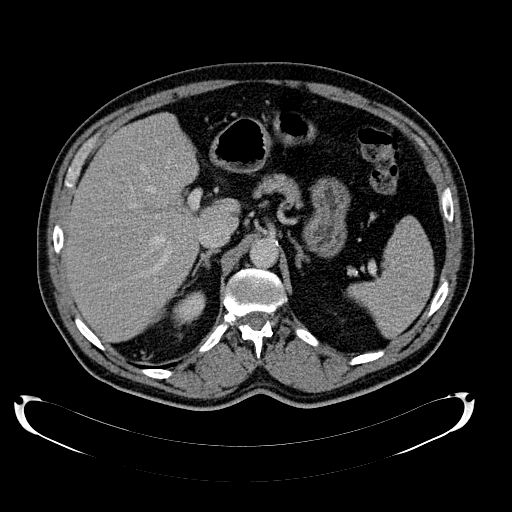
Picture 1: Axial slice of a contrast-enhanced CT (venous phase), soft-tissue window, mean of 3 thin slices.
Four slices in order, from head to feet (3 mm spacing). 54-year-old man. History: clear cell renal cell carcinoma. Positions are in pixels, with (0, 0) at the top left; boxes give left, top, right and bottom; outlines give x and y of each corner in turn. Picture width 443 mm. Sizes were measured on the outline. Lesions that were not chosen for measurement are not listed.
The outer part of the tumor in the right kidney is seen (12 × 7 mm); <box>152 310 162 321</box>.
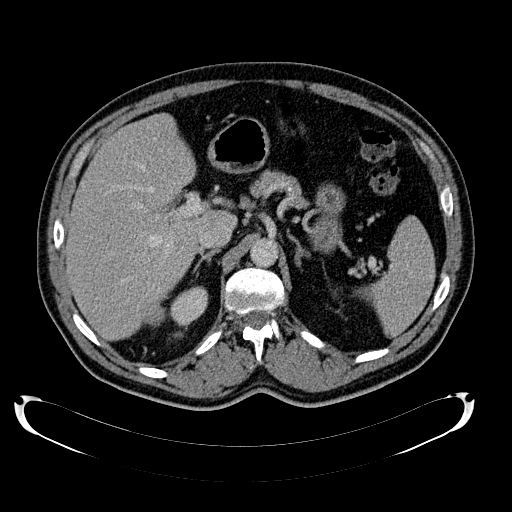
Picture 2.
The picture shows the edge of the tumor in the right kidney, 18 × 14 mm; <outline>159 305 164 310 163 318 158 323 151 324 148 319 149 312 153 306</outline>.
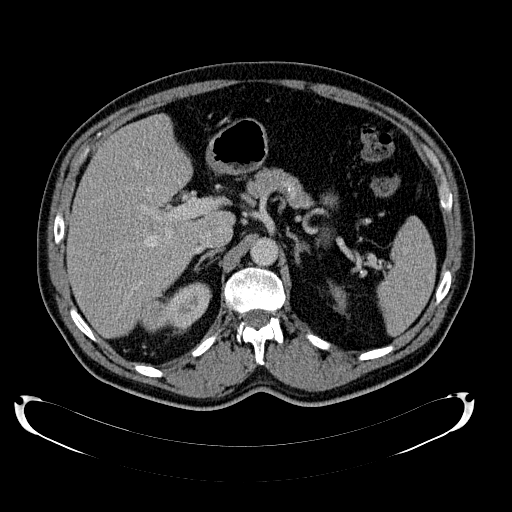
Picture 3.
The picture shows the edge of the tumor in the right kidney, 27 × 23 mm; <outline>152 301 157 301 165 305 167 311 167 317 165 322 155 330 147 330 144 328 142 323 142 311 148 303</outline>.
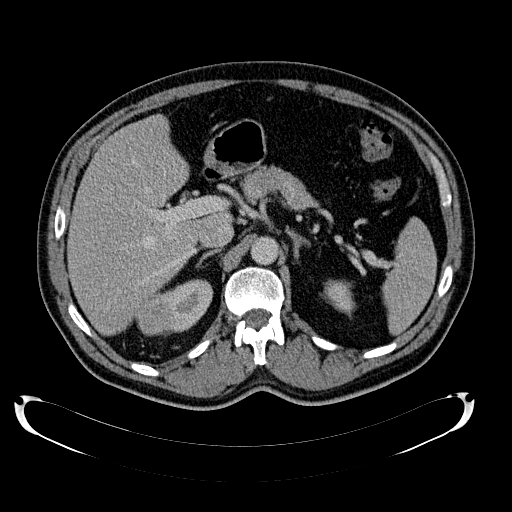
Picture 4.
The picture shows a tumor in the right kidney, 33 mm in long axis; <outline>152 299 162 300 166 302 170 309 171 323 169 329 157 334 149 334 143 332 140 329 137 319 138 309 141 304 145 301</outline>.